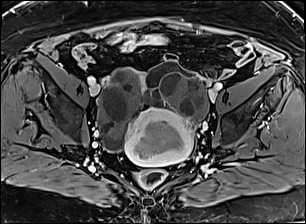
Picture 1: Axial slice of a post-contrast fat-suppressed T1-weighted MRI. 328 mm wide.
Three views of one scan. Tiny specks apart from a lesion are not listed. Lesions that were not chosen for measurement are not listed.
A lesion in the right ovary is seen (9.4 × 4.6 cm). The picture shows a uterine tumor, 6.1 cm in long axis. A left ovarian lesion is seen (7.9 × 5.5 cm).
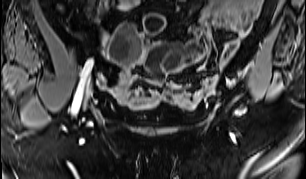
Picture 2: Coronal reformat of a post-contrast fat-suppressed T1-weighted MRI. 328 mm wide.
A lesion in the right ovary is seen (5.7 × 3.8 cm). Left ovarian lesion: 7.1 × 3.8 cm.
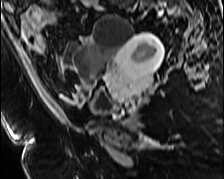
Picture 3: Sagittal reformat of a post-contrast fat-suppressed T1-weighted MRI. 240 mm wide.
A left ovarian lesion is seen (8.6 × 4.6 cm). The picture shows a uterine tumor, 5.0 cm in long axis.
In three dimensions the left ovarian lesion is 8.3 × 5.4 cm across and 7.6 cm from top to bottom, with a volume near 130 mL.
Tissue diagnosis of the uterine tumor: endometrioid endometrial carcinoma.